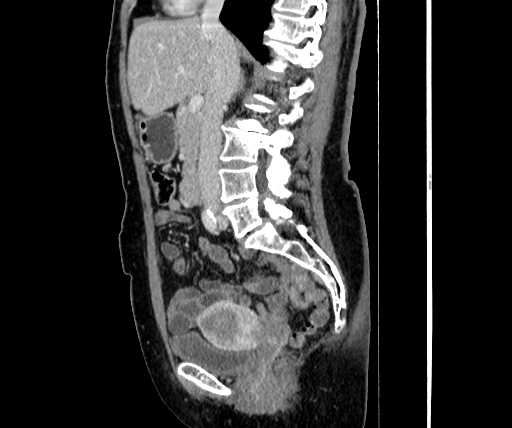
TECHNIQUE: Contrast-enhanced CT (venous phase), sagittal reformat, soft-tissue window.
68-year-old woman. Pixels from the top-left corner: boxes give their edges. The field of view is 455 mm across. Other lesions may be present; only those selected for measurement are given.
FINDINGS: The uterus (wall and tumor together) is seen (60 mm in long axis); box (left=197, top=300, right=262, bottom=350).
IMPRESSION: The tumor in the uterus proved to be endometrioid endometrial carcinoma.